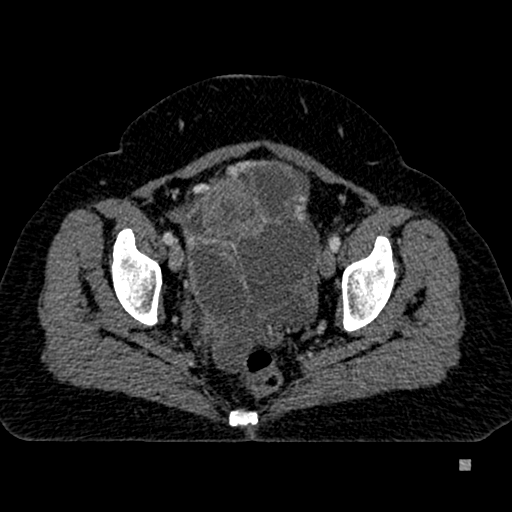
Venous-phase CT, axial slice, soft-tissue window (W 450, L 110).
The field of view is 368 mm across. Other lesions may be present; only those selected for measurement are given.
Uterus (wall and tumor together): 156 × 108 mm.
Pathology of the tumor in the uterus: endometrial carcinoma, endometrioid type.